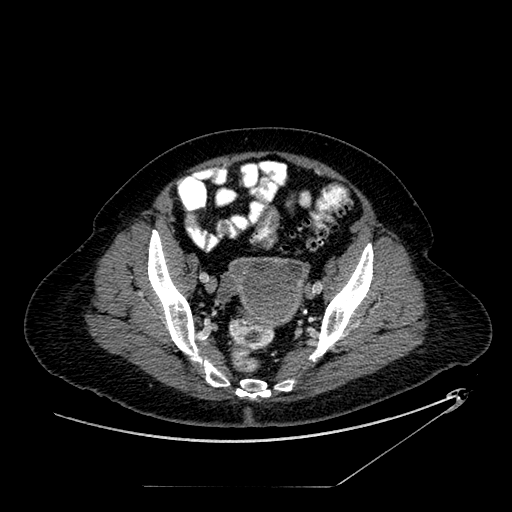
Picture 1: Axial slice of a contrast-enhanced CT, soft-tissue window (W 400, L 90).
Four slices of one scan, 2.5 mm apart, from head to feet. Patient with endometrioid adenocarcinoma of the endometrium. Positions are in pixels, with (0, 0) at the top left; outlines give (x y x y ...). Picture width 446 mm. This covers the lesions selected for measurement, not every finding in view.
- Uterus with the tumor inside it: 72 × 65 mm, averaging 65 HU; outline (242 257 276 257 306 263 306 275 293 316 275 325 253 319 246 311 237 284 229 270 230 261)
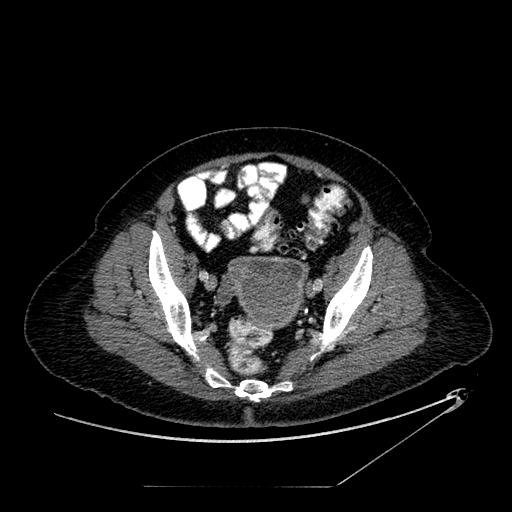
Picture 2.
- Uterus with the tumor inside it: 73 × 68 mm, averaging 60 HU; outline (242 257 273 257 291 259 307 265 308 271 302 285 300 302 292 319 281 326 267 327 258 324 247 315 230 276 229 267 231 260)
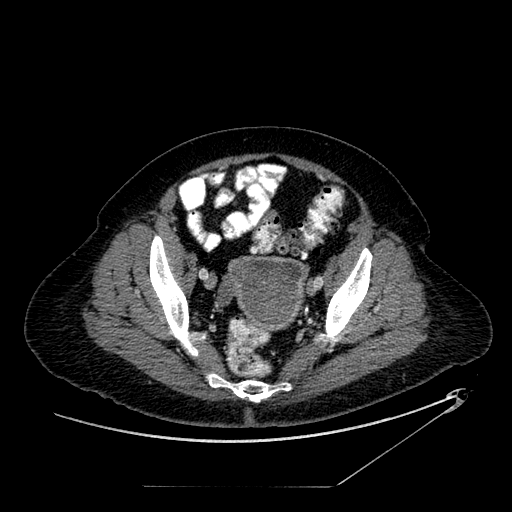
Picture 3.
- Uterus with the tumor inside it: 76 mm in long axis, about 60 HU; outline (243 256 277 256 307 266 308 272 301 288 300 305 292 320 281 328 267 329 249 320 238 302 229 266 231 259)
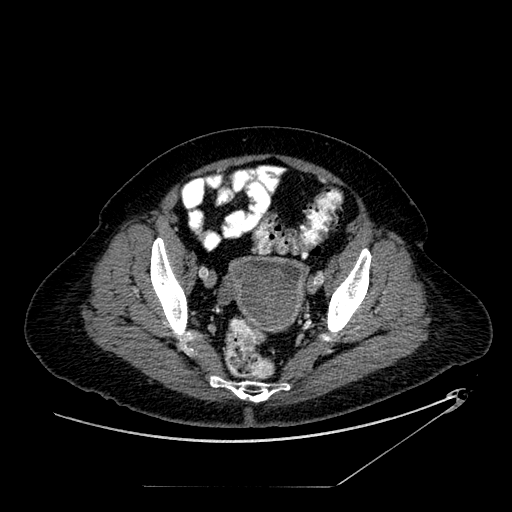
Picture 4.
- Uterus with the tumor inside it: 77 × 71 mm, mean 60 HU; outline (259 256 291 260 308 266 301 305 291 324 281 330 264 330 246 320 238 307 228 273 231 260 237 257)